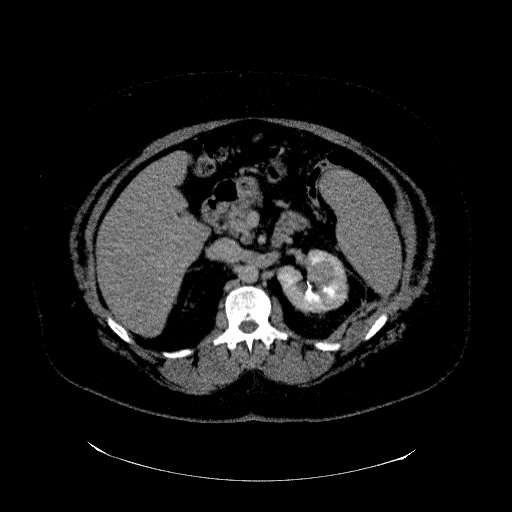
Contrast-enhanced CT, axial slice, soft-tissue window (W 300, L 70).
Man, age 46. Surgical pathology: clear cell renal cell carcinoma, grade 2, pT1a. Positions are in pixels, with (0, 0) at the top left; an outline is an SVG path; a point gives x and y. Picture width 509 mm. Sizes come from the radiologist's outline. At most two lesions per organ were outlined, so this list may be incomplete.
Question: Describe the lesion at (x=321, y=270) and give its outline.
Answer: Tumor in the left kidney, 29 × 25 mm; outline M322 260H328L330 261L334 265L336 271V275L334 281L328 284H318L312 282L308 277V272L313 264Z.